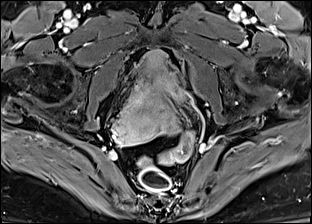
Post-contrast fat-suppressed T1-weighted MRI, oblique axial slice.
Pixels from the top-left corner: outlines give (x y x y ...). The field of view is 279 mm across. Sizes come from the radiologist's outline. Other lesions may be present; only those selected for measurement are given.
- Outer part of the uterus: 32 mm in long axis; outline (138 114 152 115 157 123 157 130 155 135 144 141 128 142 125 137 125 131 130 118)